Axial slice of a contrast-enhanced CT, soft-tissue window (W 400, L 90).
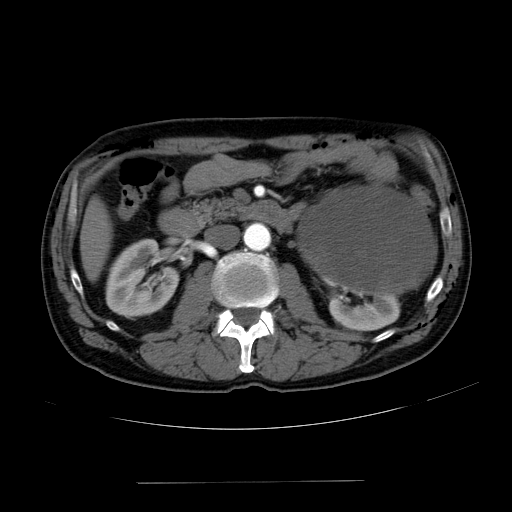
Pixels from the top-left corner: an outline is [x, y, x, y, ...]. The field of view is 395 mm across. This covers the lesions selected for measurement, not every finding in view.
- Left renal lesion: 11.1 × 8.4 cm, about 25 HU; outline [381, 185, 400, 191, 419, 202, 429, 219, 436, 243, 433, 268, 420, 285, 399, 293, 366, 292, 339, 285, 318, 274, 299, 252, 296, 230, 306, 207, 330, 190, 345, 186]